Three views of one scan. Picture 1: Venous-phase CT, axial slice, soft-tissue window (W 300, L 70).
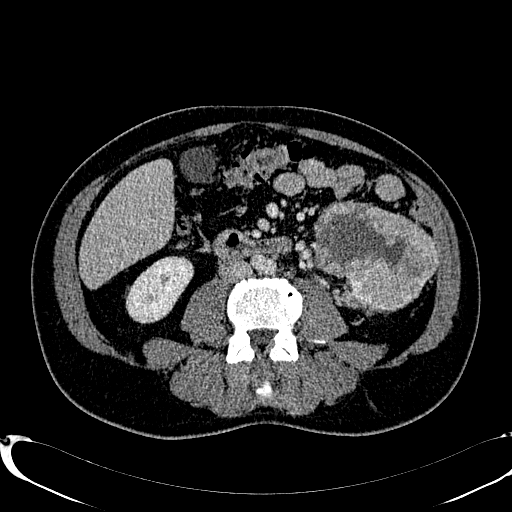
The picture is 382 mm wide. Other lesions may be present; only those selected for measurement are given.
The picture shows the region outlined for the tumor in the left kidney, 96 × 78 mm.
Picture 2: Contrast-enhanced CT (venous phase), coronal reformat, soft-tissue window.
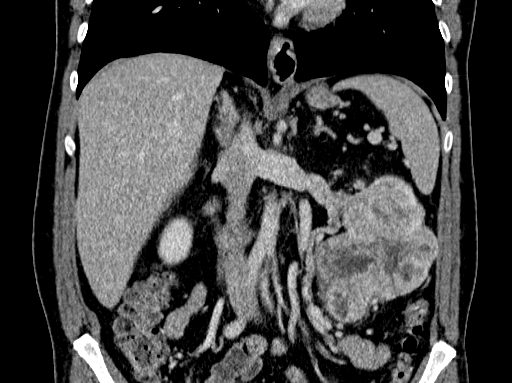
Region outlined for the tumor in the left kidney: 107 mm in long axis.
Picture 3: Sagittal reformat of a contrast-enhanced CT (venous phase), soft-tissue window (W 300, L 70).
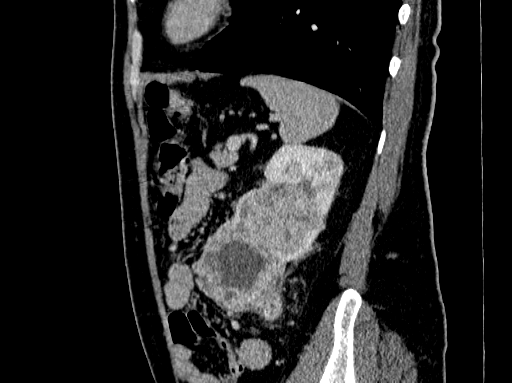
The picture shows the region outlined for the tumor in the left kidney, 108 × 81 mm.
Over the whole scan the region outlined for the tumor in the left kidney measures 98 × 78 × 107 mm (long axis, short axis, height), about 340 mL.
Pathology of the tumor in the left kidney: clear cell RCC.